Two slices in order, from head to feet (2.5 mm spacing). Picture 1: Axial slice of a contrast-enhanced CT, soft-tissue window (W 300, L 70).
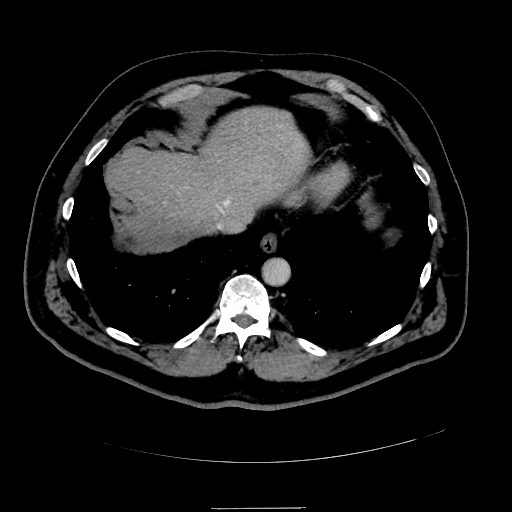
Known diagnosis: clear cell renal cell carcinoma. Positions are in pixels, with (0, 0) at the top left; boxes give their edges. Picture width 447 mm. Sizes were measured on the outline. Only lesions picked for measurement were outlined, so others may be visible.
Outer part of the hepatic lesion: 8 × 5 mm; box (left=252, top=180, right=260, bottom=185).
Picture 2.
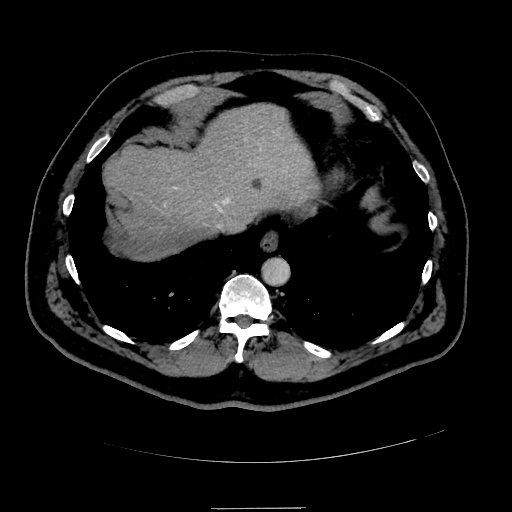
A hepatic lesion is seen (10 × 9 mm, about 20 HU); box (left=250, top=179, right=261, bottom=188).